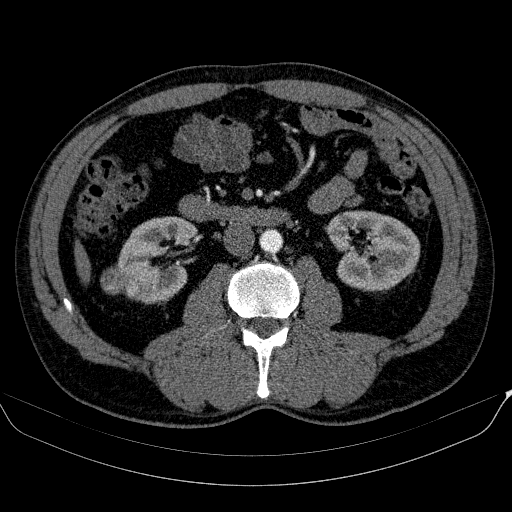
Picture 1: Contrast-enhanced CT (arterial phase), axial slice, soft-tissue window (W 400, L 90).
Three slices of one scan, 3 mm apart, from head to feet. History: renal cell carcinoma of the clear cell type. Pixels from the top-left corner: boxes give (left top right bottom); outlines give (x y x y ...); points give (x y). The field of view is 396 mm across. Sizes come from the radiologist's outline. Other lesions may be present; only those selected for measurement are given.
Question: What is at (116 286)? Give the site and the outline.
Answer: Edge of the right renal mass, 23 × 18 mm; outline (111 266 116 266 124 277 124 285 122 291 112 295 107 294 101 285 102 273).
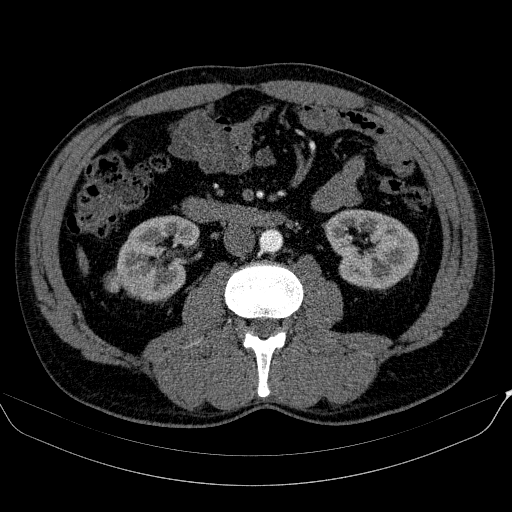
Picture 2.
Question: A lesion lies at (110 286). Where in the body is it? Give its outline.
Answer: Outer part of the right renal mass, 20 × 15 mm; outline (110 268 113 268 119 274 121 282 120 289 117 293 109 292 103 286 103 277 105 272).
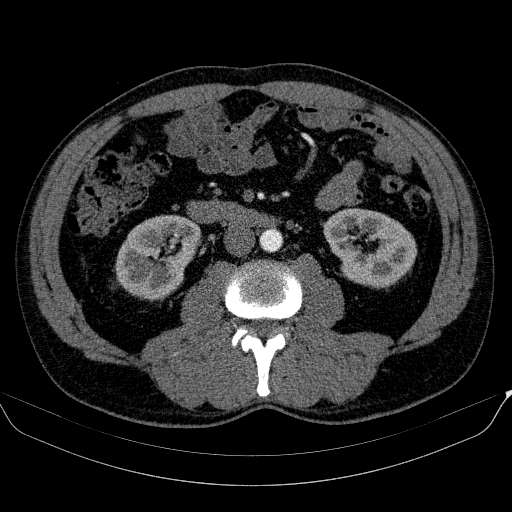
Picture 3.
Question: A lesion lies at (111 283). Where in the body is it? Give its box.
Answer: Edge of the right renal mass, 9 × 8 mm; box (108 279 118 290).